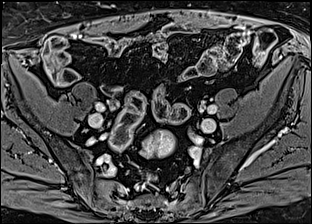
Axial slice of a post-contrast fat-suppressed T1-weighted MRI.
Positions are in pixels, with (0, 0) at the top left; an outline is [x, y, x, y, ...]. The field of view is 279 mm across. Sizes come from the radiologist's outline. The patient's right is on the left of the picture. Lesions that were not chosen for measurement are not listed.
The picture shows the edge of the uterus, 3.6 × 2.6 cm; outline [157, 129, 164, 129, 174, 134, 176, 140, 176, 147, 169, 155, 162, 158, 146, 158, 139, 153, 141, 142, 145, 136].